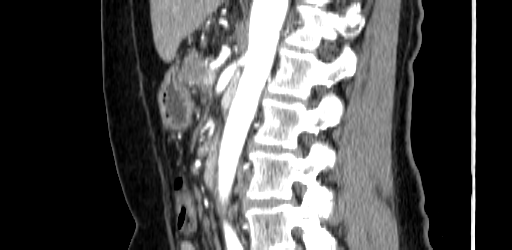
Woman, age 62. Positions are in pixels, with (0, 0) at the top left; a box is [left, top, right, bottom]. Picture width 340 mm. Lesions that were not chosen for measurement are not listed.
- Tumor in the body of the pancreas: 2.3 cm in long axis; box [176, 51, 205, 80]
The tumor in the body of the pancreas proved to be ductal adenocarcinoma of the pancreas.
Sagittal reformat of a contrast-enhanced CT (arterial phase), soft-tissue window.